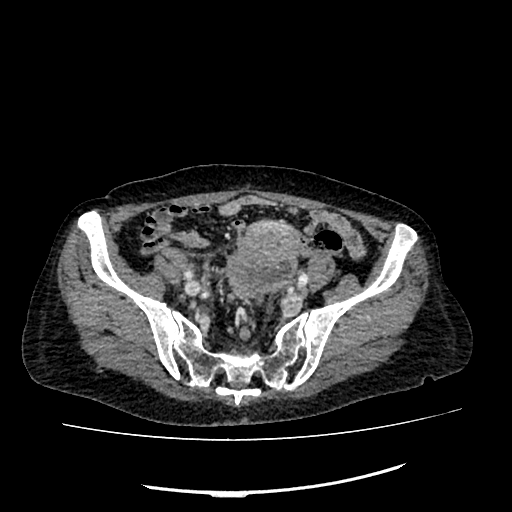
TECHNIQUE: Contrast-enhanced CT, axial slice, soft-tissue window (W 360, L 60).
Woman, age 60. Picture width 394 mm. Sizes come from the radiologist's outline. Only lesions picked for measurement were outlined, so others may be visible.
FINDINGS: Pelvic mass: 60 × 50 mm, mean 60 HU.